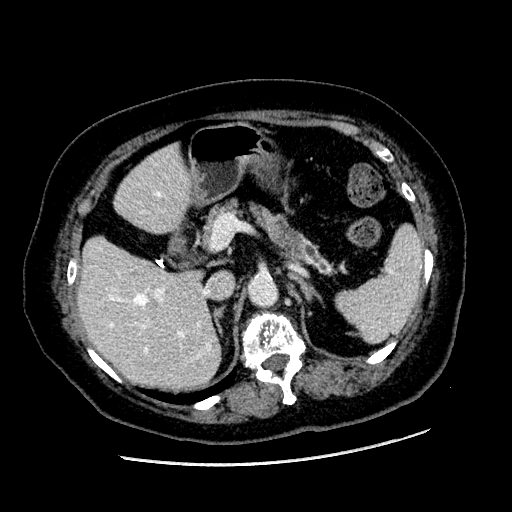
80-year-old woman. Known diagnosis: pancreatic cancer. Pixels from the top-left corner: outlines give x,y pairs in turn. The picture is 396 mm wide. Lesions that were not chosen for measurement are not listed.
[{"finding": "pancreatic mass", "details": "41 mm in long axis, mean 65 HU", "outline": "(278,216,297,232,303,243,303,258,299,259,293,257,271,240,265,224,268,218)"}]
Axial slice of a venous-phase CT, soft-tissue window (W 300, L 70).